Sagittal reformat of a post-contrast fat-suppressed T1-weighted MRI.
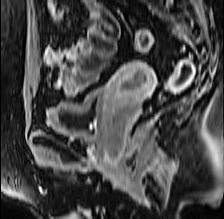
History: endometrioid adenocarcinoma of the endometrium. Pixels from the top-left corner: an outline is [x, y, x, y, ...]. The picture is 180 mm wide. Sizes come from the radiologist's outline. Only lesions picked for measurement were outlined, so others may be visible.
[{"finding": "uterus (wall and tumor together)", "details": "5.3 cm in long axis", "outline": "[132, 60, 142, 60, 153, 70, 157, 82, 151, 96, 119, 110, 114, 116, 108, 116, 103, 110, 104, 89, 121, 65]"}]